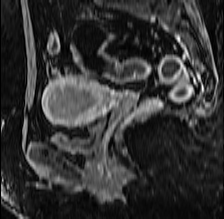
Post-contrast fat-suppressed T1-weighted MRI, sagittal reformat.
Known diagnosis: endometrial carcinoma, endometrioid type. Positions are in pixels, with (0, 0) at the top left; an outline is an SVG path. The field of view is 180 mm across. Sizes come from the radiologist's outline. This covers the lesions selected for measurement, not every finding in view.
- Uterus with the tumor inside it: 5.8 cm in long axis; outline M57 77H87L93 84L107 87L109 91L105 93L106 98L113 100L110 108L101 116L78 126L51 123L45 115L41 101L50 80Z